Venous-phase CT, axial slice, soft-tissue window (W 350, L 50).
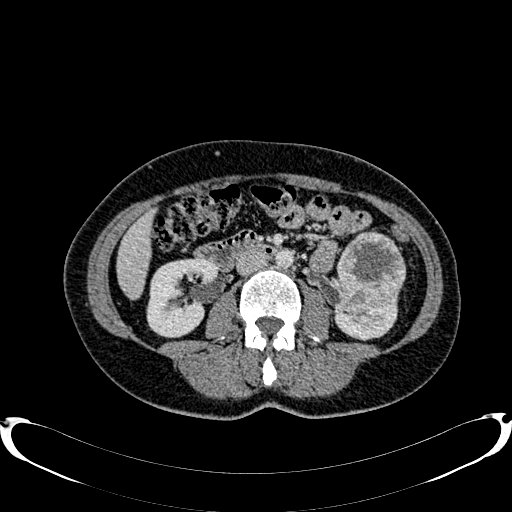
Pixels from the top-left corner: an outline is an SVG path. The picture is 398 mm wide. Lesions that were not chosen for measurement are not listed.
- Tumor in the left kidney: 65 × 52 mm, mean 70 HU; outline M362 235H384L393 242L404 262L403 282L391 296L374 306L361 310L347 309L341 301L338 284V266L342 254L352 240Z
The tumor in the left kidney proved to be clear cell RCC.